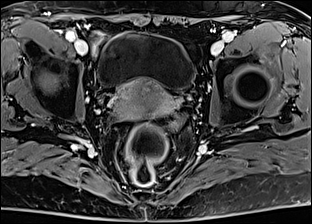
Post-contrast fat-suppressed T1-weighted MRI, axial slice.
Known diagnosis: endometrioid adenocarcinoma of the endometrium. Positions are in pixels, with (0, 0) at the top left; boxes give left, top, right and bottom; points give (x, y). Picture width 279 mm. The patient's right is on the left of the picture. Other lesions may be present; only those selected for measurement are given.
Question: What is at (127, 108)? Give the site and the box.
Answer: Outer part of the uterus, 26 × 21 mm; <box>116 98 143 120</box>.